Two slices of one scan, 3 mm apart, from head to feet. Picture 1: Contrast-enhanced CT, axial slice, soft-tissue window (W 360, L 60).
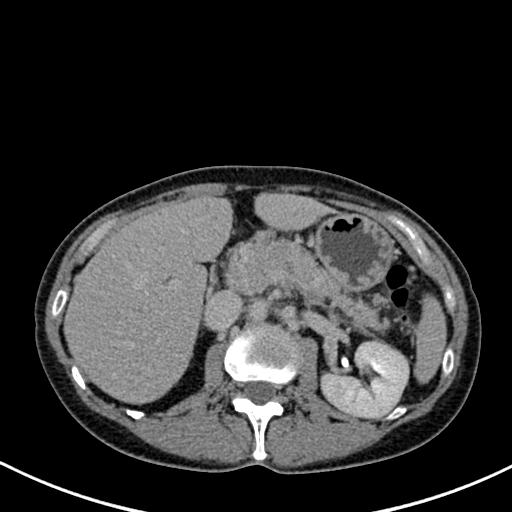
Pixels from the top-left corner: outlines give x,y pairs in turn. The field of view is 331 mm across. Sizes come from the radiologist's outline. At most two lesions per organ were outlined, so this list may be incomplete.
- Outer part of the mass in the head of the pancreas: 21 × 18 mm; outline (275,244,284,244,289,245,294,250,297,262,294,270,287,272,280,272,274,269,269,259,269,249)
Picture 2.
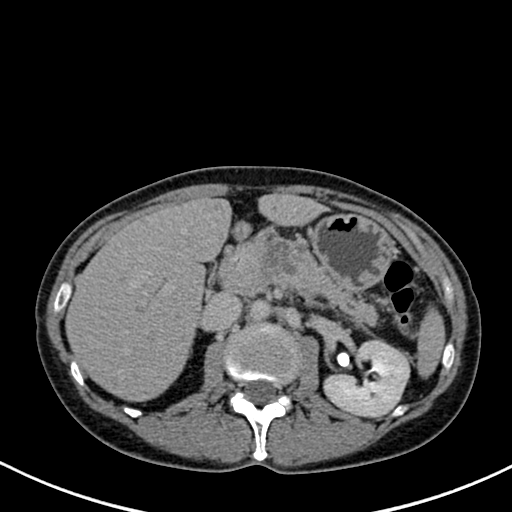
- Mass in the head of the pancreas: 28 × 26 mm; outline (282,239,293,243,298,248,300,262,298,269,294,274,284,277,274,277,263,271,260,264,259,254,261,247,266,242)
The mass in the head of the pancreas proved to be ductal adenocarcinoma of the pancreas.